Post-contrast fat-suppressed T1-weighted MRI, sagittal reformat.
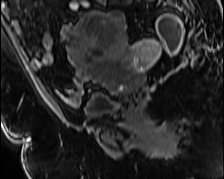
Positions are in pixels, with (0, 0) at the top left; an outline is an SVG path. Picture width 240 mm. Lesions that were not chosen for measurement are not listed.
The picture shows a mass in the right ovary, 9.0 × 6.7 cm; outline M90 9L105 12L119 9L124 13L128 44L124 52L126 55L121 58L131 74L126 83H118L116 88L94 83L90 73L76 70L68 60L67 39L74 36L73 26L82 13Z. Outer part of the endometrial mass: 1.8 × 1.1 cm; outline M145 45H150L157 51L151 55H143L141 53Z.